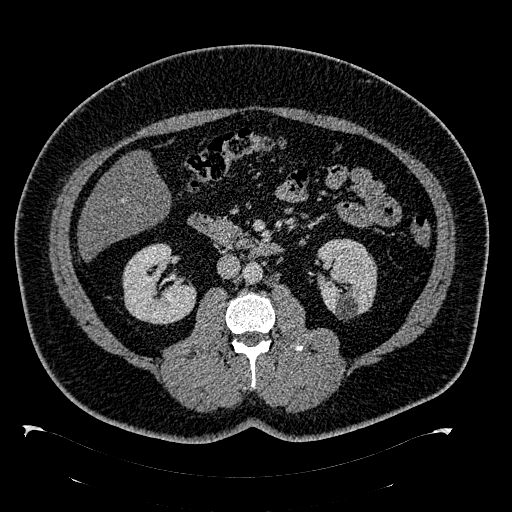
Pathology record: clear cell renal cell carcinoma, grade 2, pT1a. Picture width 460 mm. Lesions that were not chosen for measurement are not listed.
FINDINGS: A mass in the left kidney is seen (32 × 30 mm, averaging 90 HU).
Axial slice of a venous-phase CT, soft-tissue window (W 350, L 50), mean of 3 thin slices.